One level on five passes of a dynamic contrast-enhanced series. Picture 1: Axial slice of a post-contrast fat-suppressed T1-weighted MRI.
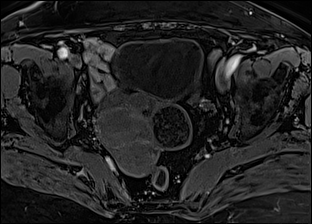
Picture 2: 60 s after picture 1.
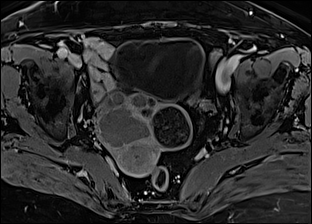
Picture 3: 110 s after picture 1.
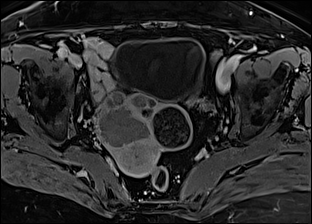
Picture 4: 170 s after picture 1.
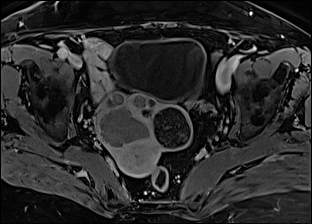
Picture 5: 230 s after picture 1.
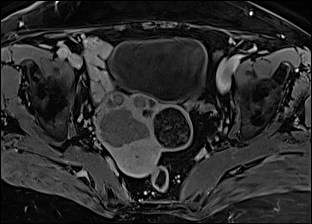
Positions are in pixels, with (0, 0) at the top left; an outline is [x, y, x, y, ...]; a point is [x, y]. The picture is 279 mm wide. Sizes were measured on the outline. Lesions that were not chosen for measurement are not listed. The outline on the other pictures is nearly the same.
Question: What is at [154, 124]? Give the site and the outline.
Answer: Uterus with the tumor inside it, 90 × 72 mm; outline [110, 94, 145, 95, 161, 104, 173, 104, 184, 109, 193, 128, 192, 140, 184, 148, 162, 152, 152, 173, 142, 177, 130, 176, 119, 170, 99, 140, 96, 131, 96, 112, 103, 99].
Signal of the uterus with the tumor inside it, relative to picture 1: 1.4× on picture 2, 1.5× on picture 3, 1.5× on picture 4 and 1.5× on picture 5.
The tumor in the uterus proved to be endometrioid endometrial carcinoma.